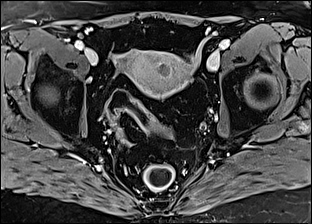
Picture 1: Axial slice of a post-contrast fat-suppressed T1-weighted MRI.
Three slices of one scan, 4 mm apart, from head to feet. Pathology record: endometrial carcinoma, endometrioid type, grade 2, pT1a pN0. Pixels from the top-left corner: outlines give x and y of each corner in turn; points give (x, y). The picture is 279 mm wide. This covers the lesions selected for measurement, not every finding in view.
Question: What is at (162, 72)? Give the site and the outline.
Answer: Tumor-bearing uterus, 6.9 × 4.3 cm; <outline>134 48 162 51 187 62 190 74 181 89 163 99 156 99 142 92 119 71 115 59</outline>.
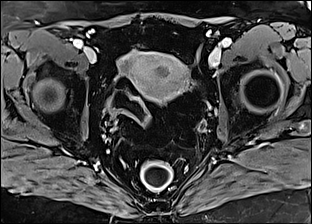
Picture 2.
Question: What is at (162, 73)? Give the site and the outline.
Answer: Tumor-bearing uterus, 7.0 × 4.5 cm; <outline>134 48 166 53 188 67 189 84 184 92 164 104 158 104 146 99 126 76 120 74 115 61</outline>.
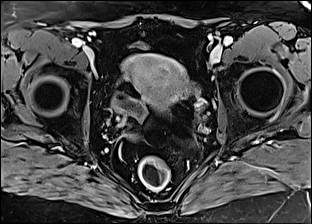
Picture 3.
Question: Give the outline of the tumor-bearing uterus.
Answer: <outline>135 53 153 53 174 59 184 67 189 76 187 90 165 110 153 110 141 100 134 86 124 79 120 66 126 57</outline>, 6.4 cm in long axis.